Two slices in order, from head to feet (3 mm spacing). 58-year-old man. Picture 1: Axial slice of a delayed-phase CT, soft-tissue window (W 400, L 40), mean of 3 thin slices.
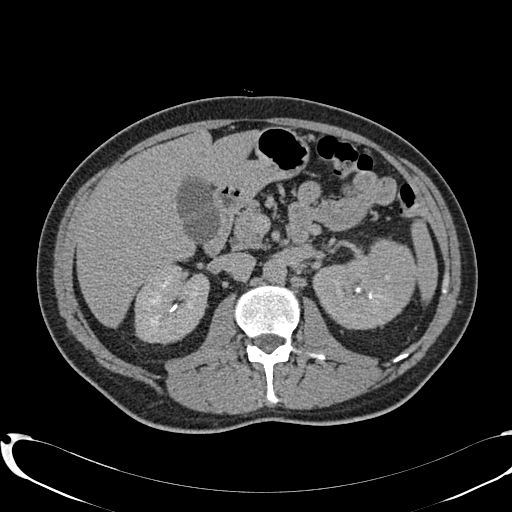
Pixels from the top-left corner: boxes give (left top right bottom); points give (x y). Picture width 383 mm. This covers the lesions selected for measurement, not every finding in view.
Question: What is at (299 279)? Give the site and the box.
Answer: Retroperitoneal lymph node, 9 × 8 mm, about 60 HU; box (294 277 305 287).
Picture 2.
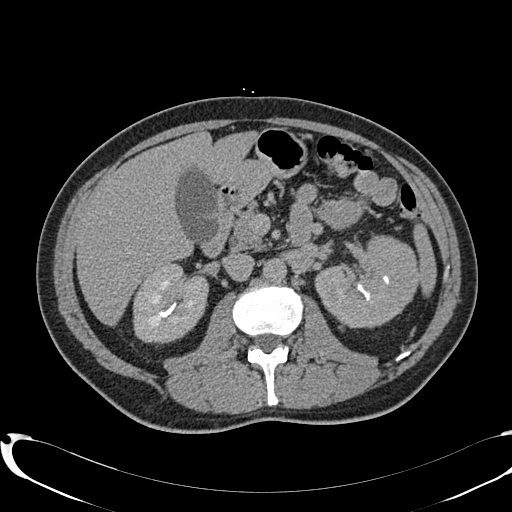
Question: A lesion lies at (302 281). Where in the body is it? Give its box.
Answer: Edge of the retroperitoneal lymph node, 5 mm in short axis; box (297 278 304 285).